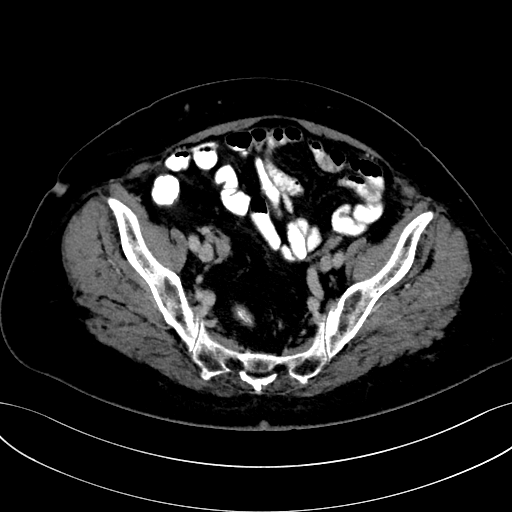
TECHNIQUE: Axial slice of a contrast-enhanced CT (venous phase), soft-tissue window (W 300, L 70), mean of 3 thin slices.
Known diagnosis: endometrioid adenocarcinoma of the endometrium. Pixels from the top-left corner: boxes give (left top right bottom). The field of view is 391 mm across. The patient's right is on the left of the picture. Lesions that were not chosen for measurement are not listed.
FINDINGS: The picture shows the outer part of the uterus, 1.6 × 1.0 cm; box (217 239 229 258).